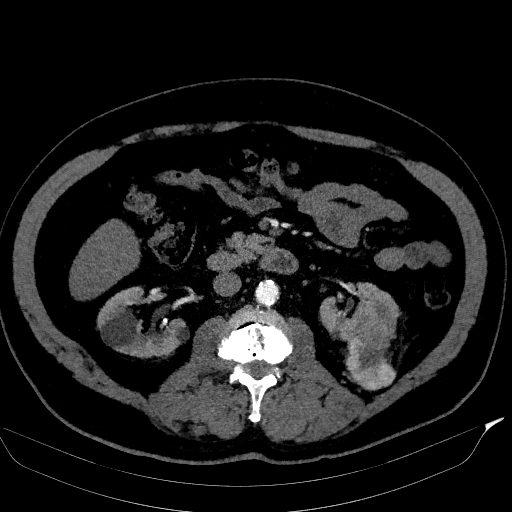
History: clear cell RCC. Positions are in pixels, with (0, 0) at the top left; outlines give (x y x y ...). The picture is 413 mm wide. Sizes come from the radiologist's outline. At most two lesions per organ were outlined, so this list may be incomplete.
Measured lesion: Tumor in the left kidney: 72 mm in long axis, about 55 HU; outline (371 302 381 302 392 307 396 315 396 328 385 357 395 376 390 384 370 390 359 386 347 368 347 341 362 308).
Contrast-enhanced CT (arterial phase), axial slice, soft-tissue window (W 300, L 70).